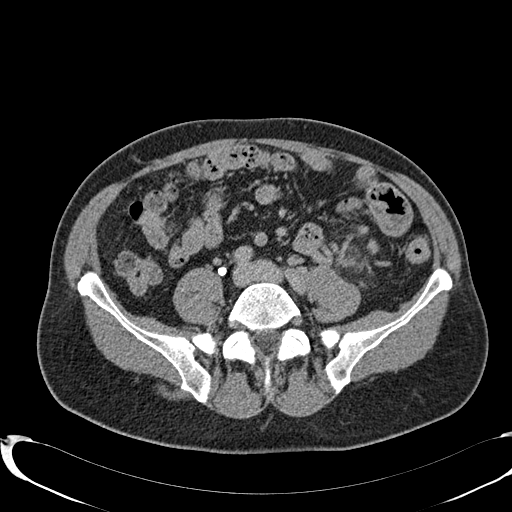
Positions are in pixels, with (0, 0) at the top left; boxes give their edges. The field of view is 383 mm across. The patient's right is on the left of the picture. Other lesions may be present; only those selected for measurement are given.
- Outer part of the outlined region in the left kidney: 16 × 14 mm; box (left=341, top=253, right=360, bottom=269)
Axial slice of a contrast-enhanced CT (delayed phase), soft-tissue window, mean of 3 thin slices.